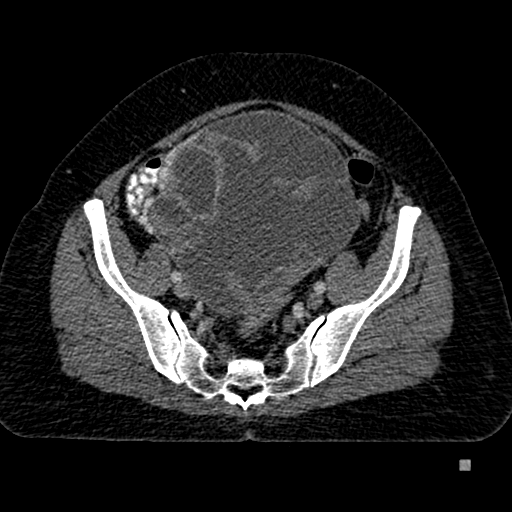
Picture 1: Venous-phase CT, axial slice, soft-tissue window (W 450, L 110).
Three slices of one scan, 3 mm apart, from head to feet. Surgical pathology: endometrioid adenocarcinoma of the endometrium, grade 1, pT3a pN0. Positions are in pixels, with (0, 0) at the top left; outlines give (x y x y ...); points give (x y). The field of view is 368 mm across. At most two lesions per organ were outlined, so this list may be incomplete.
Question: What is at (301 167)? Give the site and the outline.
Answer: Tumor-bearing uterus, 157 × 143 mm, mean 30 HU; outline (248 111 271 111 290 116 323 134 336 148 356 199 357 218 354 230 339 252 266 301 246 312 221 315 196 298 160 240 141 221 140 210 150 196 159 191 161 172 172 147 221 118).
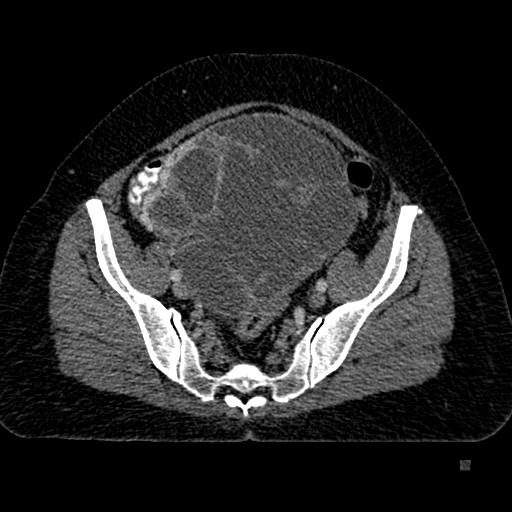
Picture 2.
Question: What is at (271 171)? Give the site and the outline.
Answer: Tumor-bearing uterus, 154 mm in long axis, averaging 30 HU; outline (248 114 286 117 323 136 337 152 354 201 355 217 351 232 335 254 266 308 243 316 222 317 197 301 158 237 146 227 142 206 157 181 163 161 196 133 221 121).
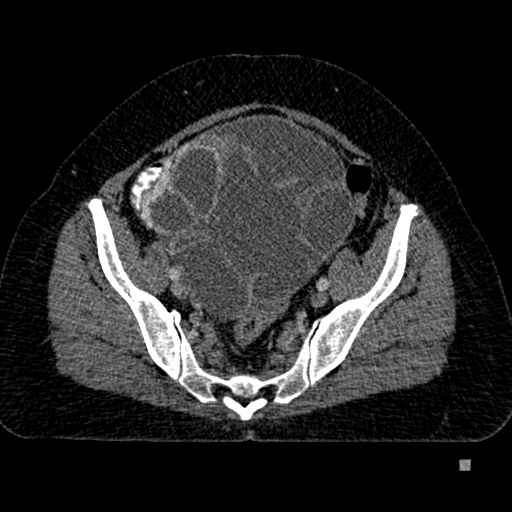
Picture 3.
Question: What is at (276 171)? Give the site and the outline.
Answer: Tumor-bearing uterus, 152 × 147 mm, averaging 30 HU; outline (270 116 291 121 322 138 336 153 343 170 344 187 352 204 352 220 348 234 338 249 318 267 306 282 269 314 246 319 217 317 196 303 182 281 153 226 144 215 142 200 145 194 152 191 168 157 174 149 199 134 247 117).